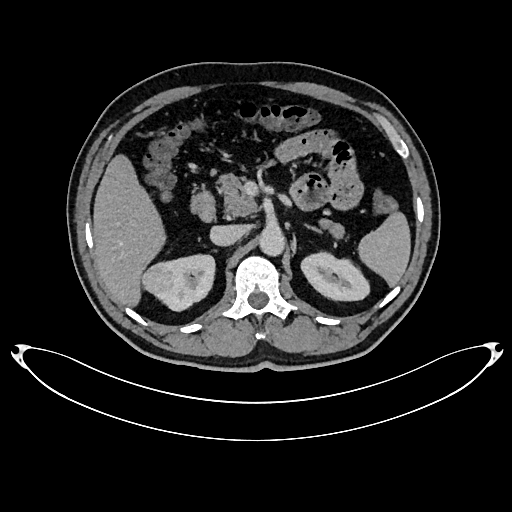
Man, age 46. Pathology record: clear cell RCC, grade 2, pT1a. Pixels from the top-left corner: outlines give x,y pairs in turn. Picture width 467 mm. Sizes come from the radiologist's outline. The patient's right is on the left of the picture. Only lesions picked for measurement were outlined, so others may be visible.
- Tumor in the right kidney: 31 mm in long axis; outline (165,264,170,266,173,270,173,288,167,294,160,295,150,292,143,284,143,274,154,265)
Contrast-enhanced CT (venous phase), axial slice, soft-tissue window.